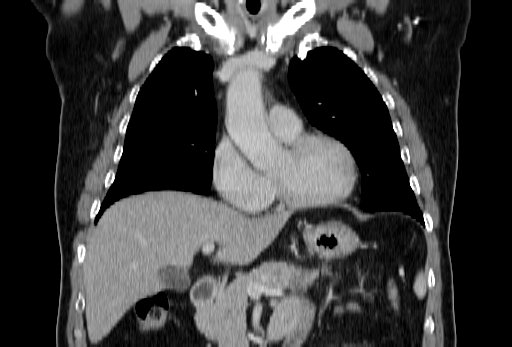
CT, coronal reformat, soft-tissue window (W 350, L 50).
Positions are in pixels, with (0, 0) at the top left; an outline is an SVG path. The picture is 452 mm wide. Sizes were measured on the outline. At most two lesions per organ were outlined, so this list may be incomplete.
Tumor in the body of the pancreas: 52 × 18 mm; outline M319 265L330 266L311 273L310 284L305 288H278L274 284L286 281L287 273L294 269H313Z.
Tissue diagnosis of the tumor in the body of the pancreas: pancreatic ductal adenocarcinoma.